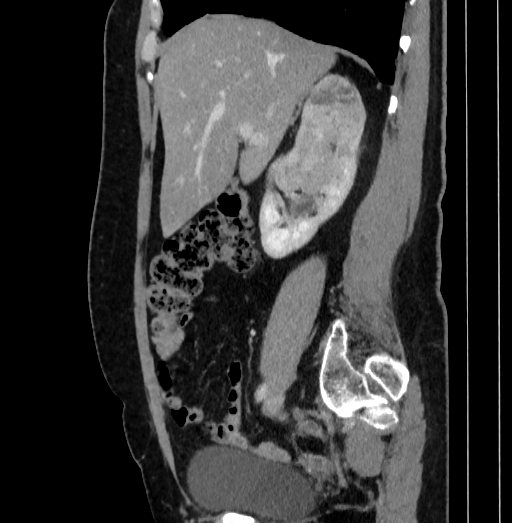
Contrast-enhanced CT (venous phase), sagittal reformat, soft-tissue window.
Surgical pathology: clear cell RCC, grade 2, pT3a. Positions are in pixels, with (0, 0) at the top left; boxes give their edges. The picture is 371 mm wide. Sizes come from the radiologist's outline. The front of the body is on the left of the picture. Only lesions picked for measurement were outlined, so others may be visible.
- Right renal mass: 47 × 27 mm; box (left=295, top=129, right=333, bottom=193)
- Mass in the right kidney: 50 mm in long axis; box (left=302, top=73, right=365, bottom=138)